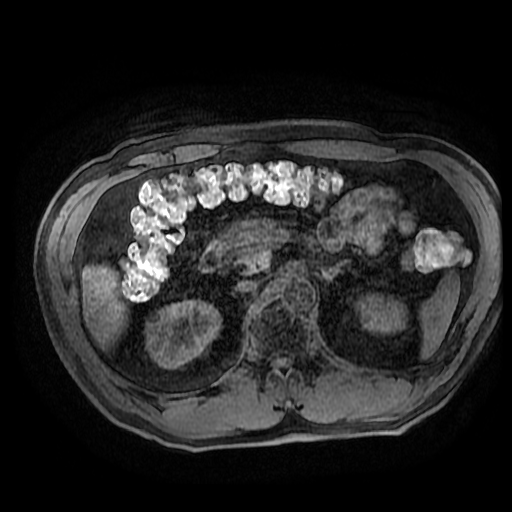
Picture 1: Axial slice of a fat-suppressed T1-weighted MRI.
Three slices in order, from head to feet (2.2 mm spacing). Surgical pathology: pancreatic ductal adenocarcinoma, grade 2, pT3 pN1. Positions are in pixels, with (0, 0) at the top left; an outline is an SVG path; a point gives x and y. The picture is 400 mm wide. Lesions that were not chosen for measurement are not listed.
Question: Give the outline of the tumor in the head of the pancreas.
Answer: Outline M242 219H259L272 232L268 247L260 253L246 257H234L223 250L222 236L232 224Z, 41 mm in long axis.
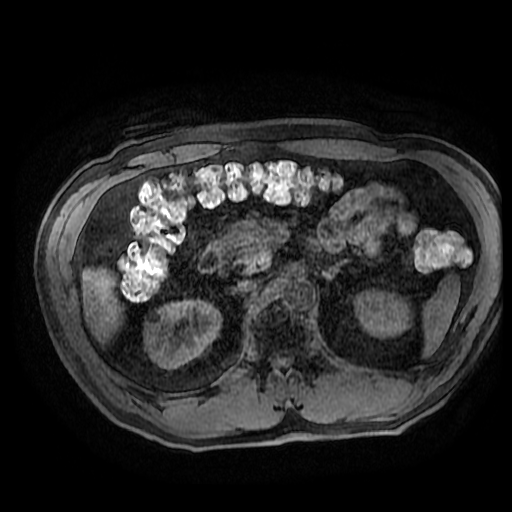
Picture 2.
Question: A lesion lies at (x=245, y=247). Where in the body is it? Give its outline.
Answer: Tumor in the head of the pancreas, 38 × 28 mm; outline M240 220H251L269 230V235L266 245L255 254L240 257L230 255L223 246L225 233L232 224Z.
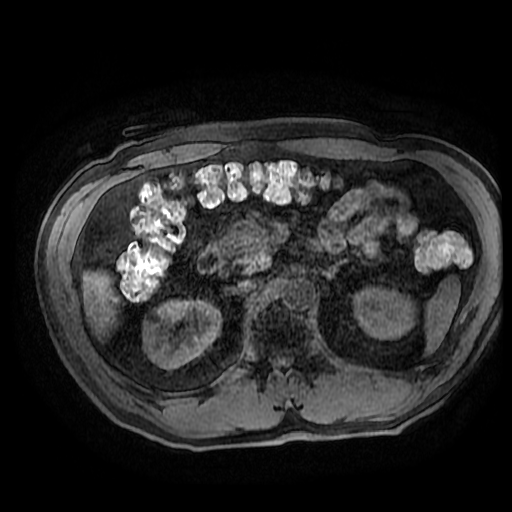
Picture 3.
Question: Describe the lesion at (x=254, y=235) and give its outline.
Answer: Tumor in the head of the pancreas, 37 mm in long axis; outline M241 220H255L266 232L264 242L251 251L228 253L223 251L221 246L223 233L232 224Z.